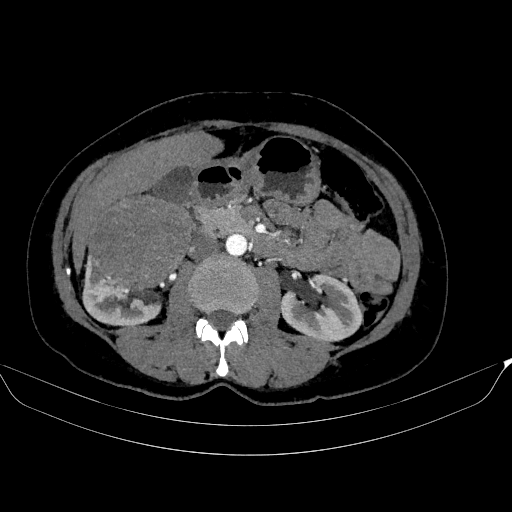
Picture 1: Arterial-phase CT, axial slice, soft-tissue window (W 300, L 70).
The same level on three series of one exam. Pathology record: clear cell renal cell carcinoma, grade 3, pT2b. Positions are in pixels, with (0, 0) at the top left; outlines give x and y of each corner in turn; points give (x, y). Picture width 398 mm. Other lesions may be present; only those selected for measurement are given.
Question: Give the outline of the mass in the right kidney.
Answer: <outline>134 194 147 195 179 206 188 212 191 223 190 244 181 263 157 285 138 289 126 287 106 279 92 261 88 246 89 235 99 214 114 201</outline>, 8.4 cm in long axis, about 50 HU.
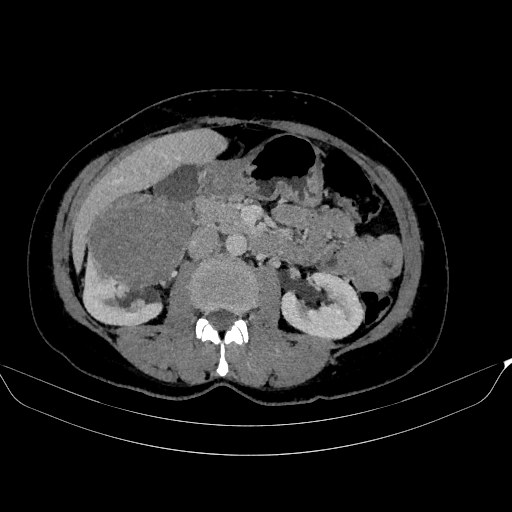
Picture 2: Venous-phase CT, axial slice, soft-tissue window (W 300, L 70).
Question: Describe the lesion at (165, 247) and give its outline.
Answer: Mass in the right kidney, 8.0 × 7.3 cm, averaging 55 HU; <outline>128 193 152 195 177 204 183 211 189 229 186 248 176 265 157 282 143 286 127 285 104 273 93 260 88 244 90 226 97 212 111 199</outline>.
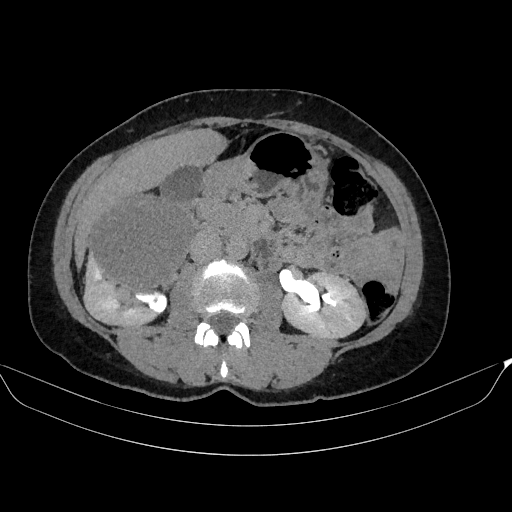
Picture 3: Delayed-phase CT, axial slice, soft-tissue window (W 350, L 50).
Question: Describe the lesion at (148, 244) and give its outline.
Answer: Mass in the right kidney, 8.4 × 7.4 cm, about 40 HU; <outline>136 194 166 198 181 204 192 214 195 226 188 251 171 276 160 284 142 289 126 287 106 277 95 261 90 244 90 228 98 211 117 198</outline>.
The mass in the right kidney measures 50 HU on picture 1 (arterial phase), 55 HU on picture 2 (venous phase) and 40 HU on picture 3 (delayed phase).